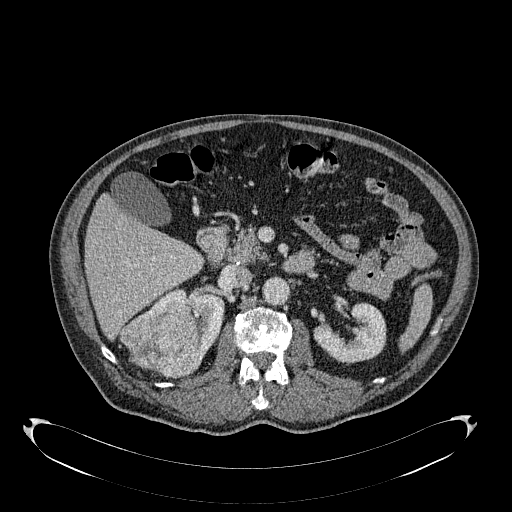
Picture 1: Venous-phase CT, axial slice, soft-tissue window (W 400, L 40).
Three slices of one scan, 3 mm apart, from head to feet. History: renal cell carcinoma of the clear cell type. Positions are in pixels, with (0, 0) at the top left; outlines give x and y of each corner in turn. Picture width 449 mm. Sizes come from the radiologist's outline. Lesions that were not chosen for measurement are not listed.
FINDINGS: A mass in the right kidney is seen (74 mm in long axis); <outline>169 300 178 300 187 305 198 334 199 359 196 367 177 376 134 364 130 357 129 347 121 342 119 335 122 328</outline>.
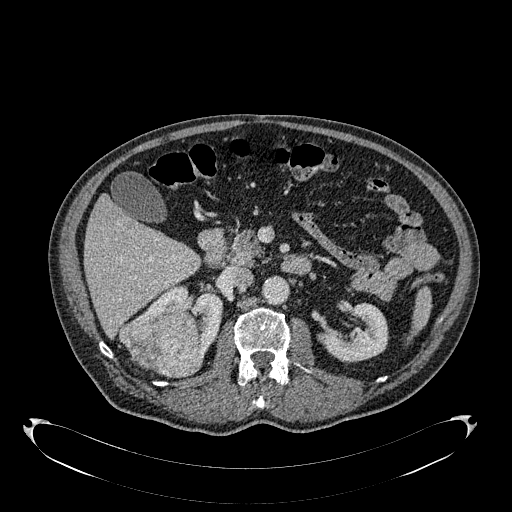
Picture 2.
FINDINGS: Mass in the right kidney: 77 × 65 mm; <outline>170 302 181 302 187 307 198 332 198 367 192 374 181 377 146 368 134 362 129 348 119 339 120 329</outline>.
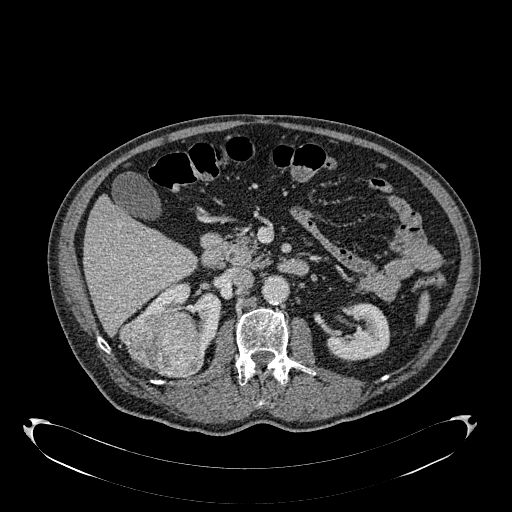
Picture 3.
FINDINGS: The picture shows a mass in the right kidney, 76 × 61 mm; <outline>172 303 177 310 192 317 200 336 198 367 188 375 174 376 139 364 120 337 122 327 162 305</outline>.